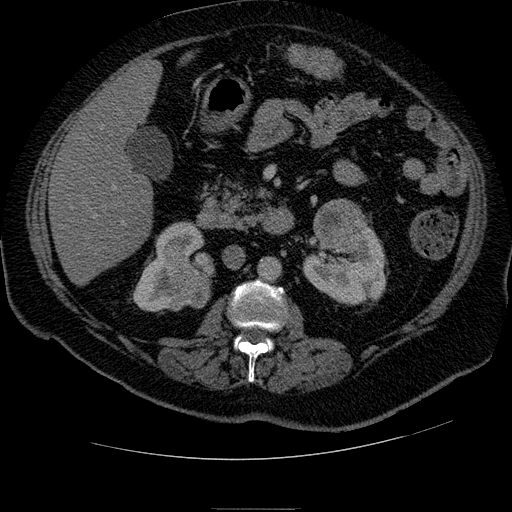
Picture 1: Axial slice of a contrast-enhanced CT, soft-tissue window (W 450, L 110).
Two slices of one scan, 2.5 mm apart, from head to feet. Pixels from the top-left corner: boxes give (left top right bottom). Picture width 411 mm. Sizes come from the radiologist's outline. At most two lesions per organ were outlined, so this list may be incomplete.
Measured lesion: A right renal mass is seen (4.2 cm in long axis); box (165 264 210 310).
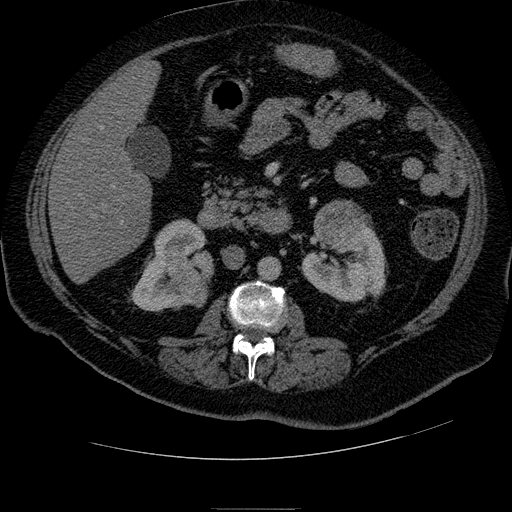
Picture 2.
Right renal mass: 4.1 × 3.4 cm; box (164 264 207 306).
Pathology of the right renal mass: clear cell RCC.